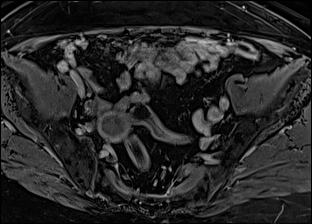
Axial slice of a post-contrast fat-suppressed T1-weighted MRI.
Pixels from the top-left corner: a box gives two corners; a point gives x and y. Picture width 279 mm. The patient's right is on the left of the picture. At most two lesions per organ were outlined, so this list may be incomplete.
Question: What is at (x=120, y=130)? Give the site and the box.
Answer: Edge of the uterus, 31 × 28 mm; box x1=97 y1=112 x2=131 y2=142.